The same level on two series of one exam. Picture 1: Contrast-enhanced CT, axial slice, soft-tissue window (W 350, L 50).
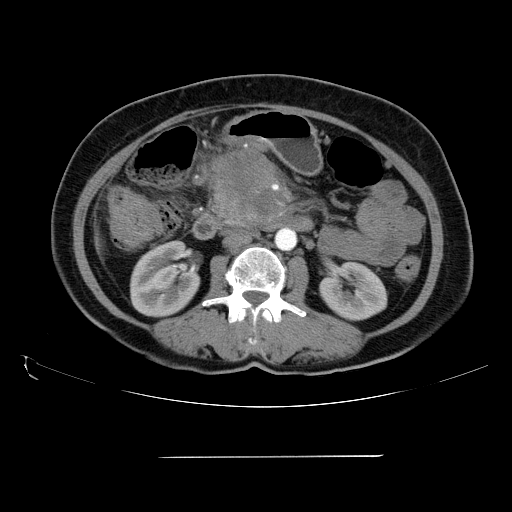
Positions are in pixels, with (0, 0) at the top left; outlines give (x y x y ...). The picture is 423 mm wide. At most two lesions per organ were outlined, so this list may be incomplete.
FINDINGS: Pancreatic head mass: 7.1 × 6.3 cm, about 55 HU; outline (235 150 247 150 269 161 287 189 288 201 285 209 272 219 254 225 230 224 217 218 212 203 212 166 218 155).
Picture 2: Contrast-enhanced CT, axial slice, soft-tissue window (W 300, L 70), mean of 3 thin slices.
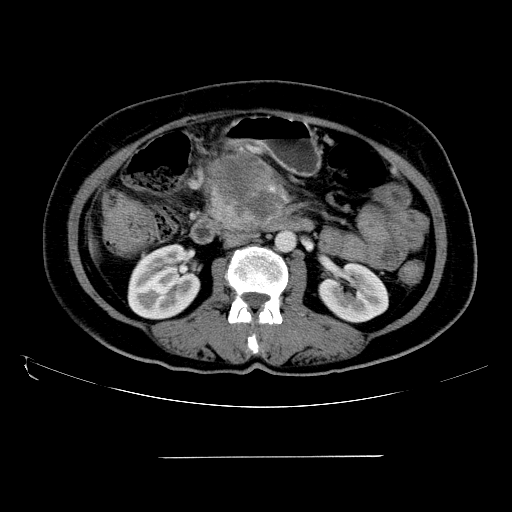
FINDINGS: A pancreatic head mass is seen (7.1 × 6.3 cm, about 65 HU); outline (242 151 254 155 273 169 285 191 287 200 281 213 260 225 238 228 226 225 210 216 206 175 216 159).
Mean attenuation of the pancreatic head mass: 55 HU on picture 1 and 65 HU on picture 2.
IMPRESSION: Tissue diagnosis of the pancreatic head mass: pancreatic ductal adenocarcinoma.